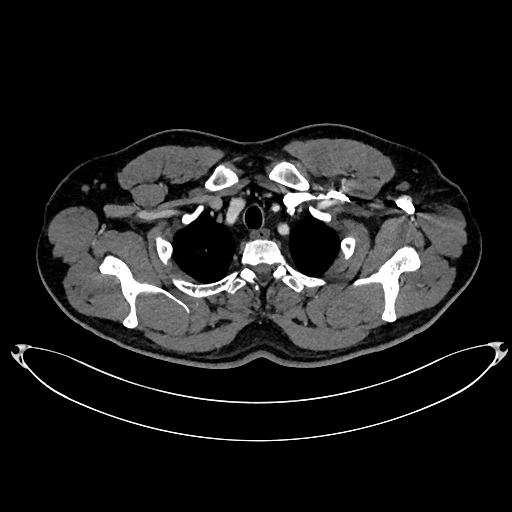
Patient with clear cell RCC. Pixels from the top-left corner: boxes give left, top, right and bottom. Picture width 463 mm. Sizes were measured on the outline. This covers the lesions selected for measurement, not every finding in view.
The picture shows an axillary lymph node, 8 mm in short axis; <box>396 181 408 190</box>.
Axial slice of a contrast-enhanced CT (arterial phase), soft-tissue window.